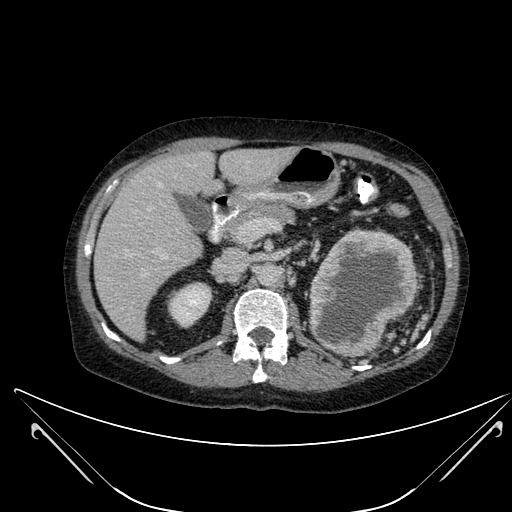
TECHNIQUE: Axial slice of a venous-phase CT, soft-tissue window (W 350, L 50).
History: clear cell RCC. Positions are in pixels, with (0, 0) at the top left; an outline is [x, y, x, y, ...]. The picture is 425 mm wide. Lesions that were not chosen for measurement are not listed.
FINDINGS: A mass in the left kidney is seen (109 mm in long axis, averaging 50 HU); outline [355, 230, 382, 232, 403, 243, 412, 255, 416, 274, 413, 298, 402, 314, 387, 320, 374, 347, 359, 355, 337, 353, 321, 345, 311, 330, 309, 310, 312, 282, 332, 247, 348, 232].